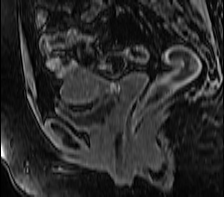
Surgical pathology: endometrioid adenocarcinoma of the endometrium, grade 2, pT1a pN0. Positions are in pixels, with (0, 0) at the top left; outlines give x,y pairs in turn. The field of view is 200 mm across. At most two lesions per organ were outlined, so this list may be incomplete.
- Tumor-bearing uterus: 8.1 × 2.8 cm; outline (80,72,101,76,111,83,120,81,128,74,144,74,147,76,147,82,141,93,129,104,120,102,125,99,120,96,119,89,105,89,101,92,101,97,83,104,72,104,61,97,59,92,64,76)
Sagittal reformat of a post-contrast fat-suppressed T1-weighted MRI.